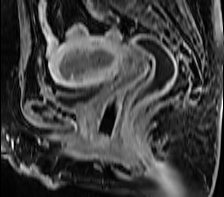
Post-contrast fat-suppressed T1-weighted MRI, sagittal reformat.
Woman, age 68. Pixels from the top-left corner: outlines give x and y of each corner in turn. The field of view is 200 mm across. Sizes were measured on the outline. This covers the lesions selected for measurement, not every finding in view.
The picture shows the uterus (wall and tumor together), 74 × 45 mm; <outline>90 36 99 36 115 43 129 54 119 65 123 68 110 80 79 89 55 84 48 68 48 60 63 43</outline>.
Pathology of the tumor in the uterus: endometrioid adenocarcinoma of the endometrium.